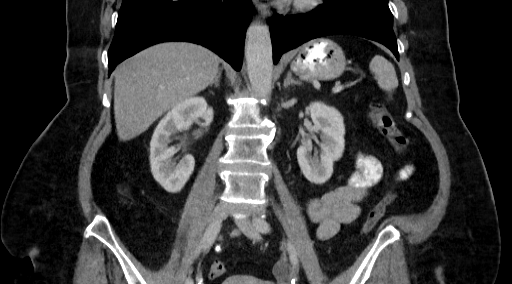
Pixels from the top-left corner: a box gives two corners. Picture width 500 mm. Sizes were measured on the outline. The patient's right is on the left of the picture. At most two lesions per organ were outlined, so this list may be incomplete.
FINDINGS: Part of the left pelvic lymph node at the edge of the picture: box x1=272 y1=262 x2=291 y2=282.
Coronal reformat of a venous-phase CT, soft-tissue window.